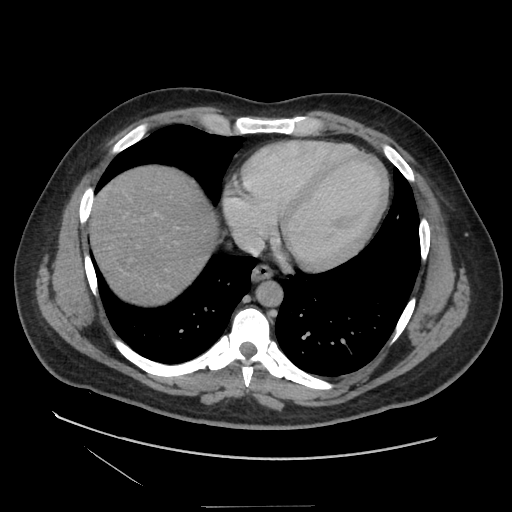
TECHNIQUE: Contrast-enhanced CT, axial slice through the chest, soft-tissue window (W 400, L 40).
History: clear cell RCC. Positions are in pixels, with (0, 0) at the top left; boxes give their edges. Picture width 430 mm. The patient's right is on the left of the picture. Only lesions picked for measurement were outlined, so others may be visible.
FINDINGS: Mediastinal lymph node: 7 mm in short axis, about −40 HU; box (left=225, top=240, right=232, bottom=250).